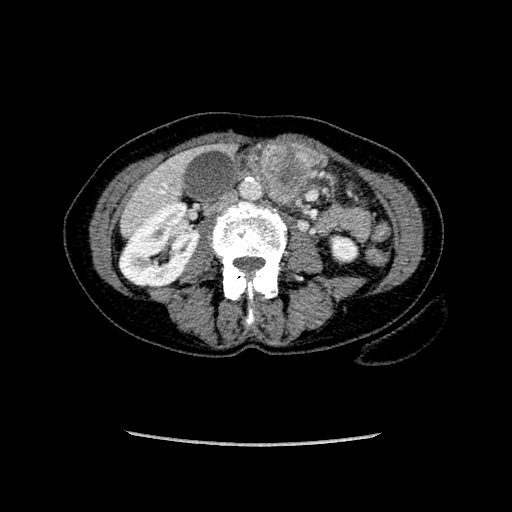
Axial slice of a contrast-enhanced CT, soft-tissue window (W 300, L 70).
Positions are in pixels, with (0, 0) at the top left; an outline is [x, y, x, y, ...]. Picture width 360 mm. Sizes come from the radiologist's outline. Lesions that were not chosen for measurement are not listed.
[{"finding": "mass in the pancreas", "details": "46 mm in long axis, mean 85 HU", "outline": "[285, 146, 305, 146, 312, 149, 318, 156, 318, 163, 296, 200, 288, 203, 275, 202, 267, 192, 264, 179, 265, 162, 269, 154]"}]
Tissue diagnosis of the mass in the pancreas: pancreatic ductal adenocarcinoma.